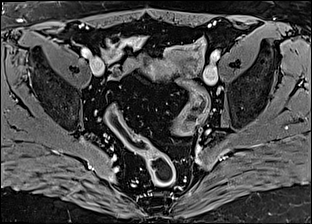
Post-contrast fat-suppressed T1-weighted MRI, axial slice.
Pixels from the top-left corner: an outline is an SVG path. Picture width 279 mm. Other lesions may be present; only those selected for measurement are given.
[{"finding": "edge of the uterus", "details": "3.9 × 2.1 cm", "outline": "M142 53L160 60L176 56L180 60V63L176 71L168 79L154 81L141 72L138 57Z"}]